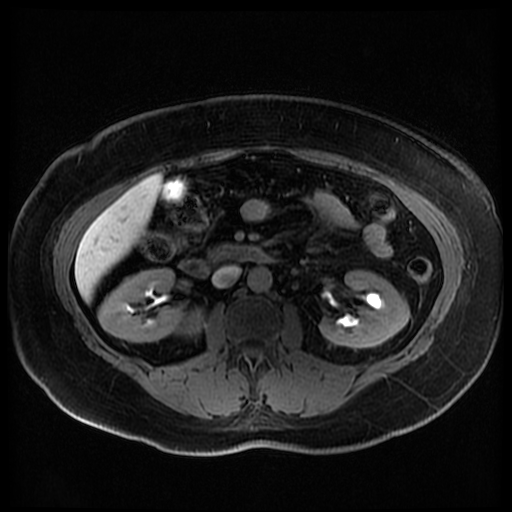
Picture 1: Post-contrast fat-suppressed T1-weighted MRI, axial slice.
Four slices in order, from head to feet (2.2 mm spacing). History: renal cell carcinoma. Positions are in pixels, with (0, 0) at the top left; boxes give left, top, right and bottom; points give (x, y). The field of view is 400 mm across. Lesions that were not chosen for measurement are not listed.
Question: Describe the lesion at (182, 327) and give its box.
Answer: Right renal mass, 37 × 22 mm; <box>159 305 205 336</box>.
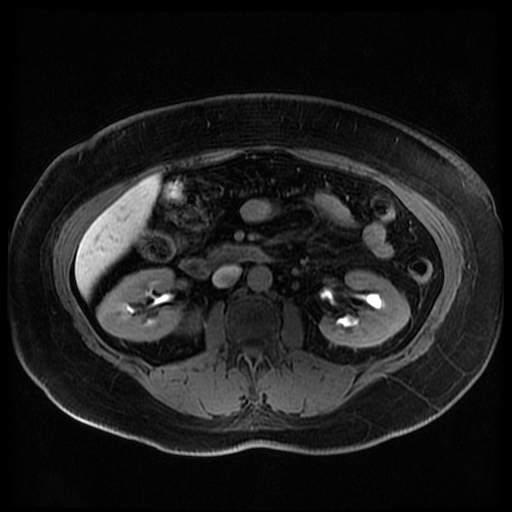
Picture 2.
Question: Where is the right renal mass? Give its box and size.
Answer: <box>159 305 205 334</box>, 39 × 21 mm.
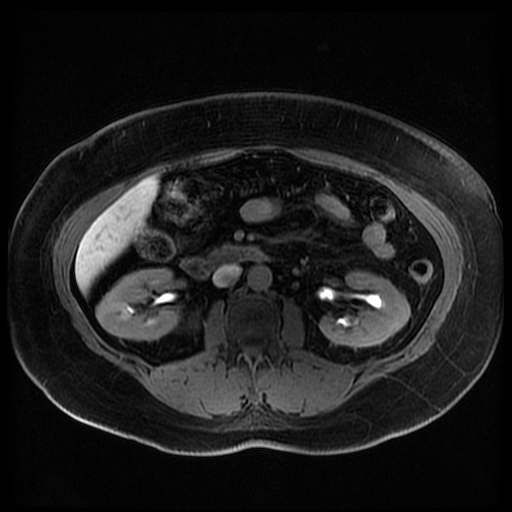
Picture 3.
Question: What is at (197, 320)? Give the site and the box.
Answer: Outer part of the right renal mass, 20 × 17 mm; <box>178 310 201 332</box>.
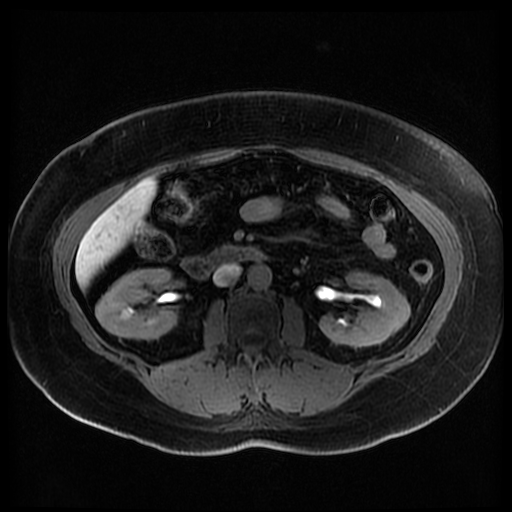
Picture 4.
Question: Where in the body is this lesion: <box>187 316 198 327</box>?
Answer: Outer part of the right renal mass, 10 mm in long axis.